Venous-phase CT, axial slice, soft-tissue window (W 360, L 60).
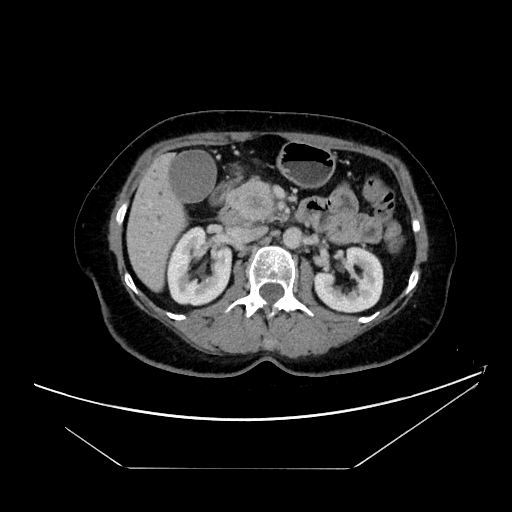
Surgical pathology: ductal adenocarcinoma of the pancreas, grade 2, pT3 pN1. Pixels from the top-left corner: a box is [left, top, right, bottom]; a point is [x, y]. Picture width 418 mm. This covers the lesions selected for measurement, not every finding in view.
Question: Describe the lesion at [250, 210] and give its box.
Answer: Pancreatic head mass, 3.8 × 3.2 cm, about 100 HU; box [228, 179, 272, 219].